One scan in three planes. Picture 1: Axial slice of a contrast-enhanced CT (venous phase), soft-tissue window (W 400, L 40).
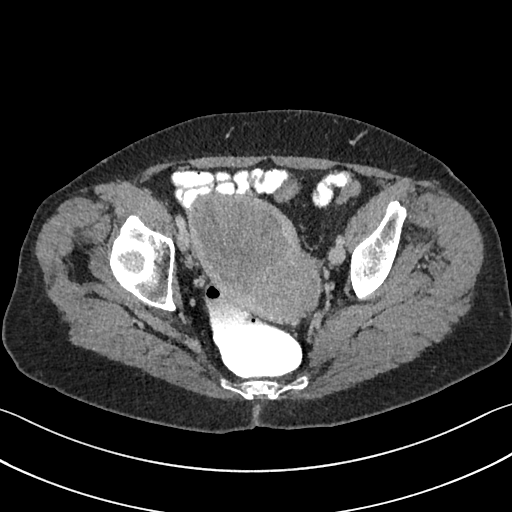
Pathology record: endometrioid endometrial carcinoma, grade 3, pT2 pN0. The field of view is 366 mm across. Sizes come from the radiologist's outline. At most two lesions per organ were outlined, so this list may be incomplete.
- Tumor-bearing uterus: 117 mm in long axis, averaging 65 HU
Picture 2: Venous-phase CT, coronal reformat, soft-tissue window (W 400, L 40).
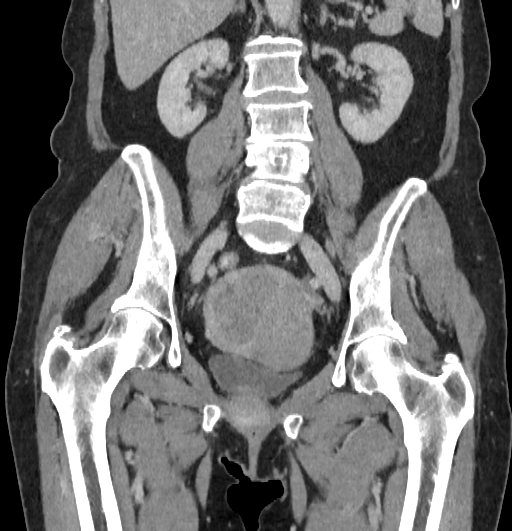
- Tumor-bearing uterus: 87 × 71 mm, averaging 65 HU
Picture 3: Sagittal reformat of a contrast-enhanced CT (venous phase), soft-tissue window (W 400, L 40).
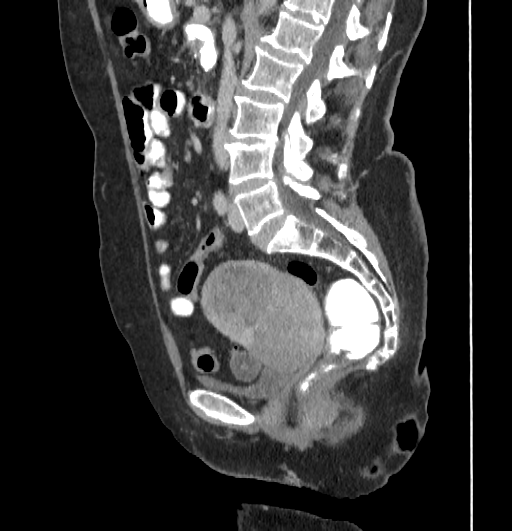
- Tumor-bearing uterus: 97 mm in long axis, averaging 70 HU
Over the whole scan the tumor-bearing uterus measures 119 × 70 × 82 mm (long axis, short axis, height), about 320 mL.